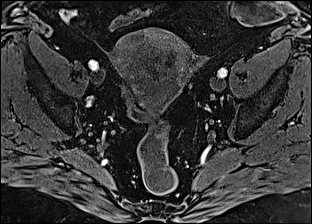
Picture 1: Post-contrast fat-suppressed T1-weighted MRI, axial slice.
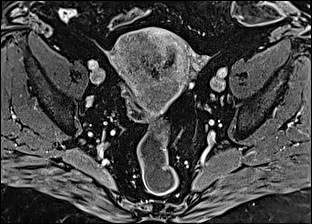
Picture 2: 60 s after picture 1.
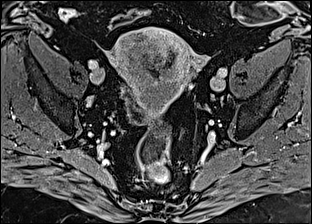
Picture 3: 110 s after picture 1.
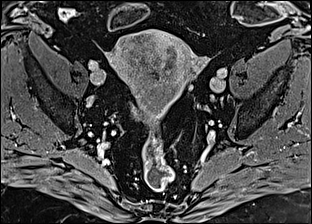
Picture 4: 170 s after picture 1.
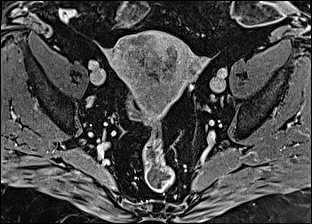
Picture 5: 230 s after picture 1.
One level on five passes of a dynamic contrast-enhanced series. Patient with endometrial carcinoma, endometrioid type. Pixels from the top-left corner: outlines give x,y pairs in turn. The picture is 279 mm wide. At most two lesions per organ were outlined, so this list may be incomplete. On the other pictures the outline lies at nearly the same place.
FINDINGS: The picture shows the tumor-bearing uterus, 86 × 73 mm; outline (145,31,162,31,188,45,193,64,180,97,160,120,146,125,128,87,111,65,114,45,123,36).
Compared with picture 1, the tumor-bearing uterus has a signal of 1.7× on picture 2, 1.7× on picture 3, 1.7× on picture 4 and 1.7× on picture 5.